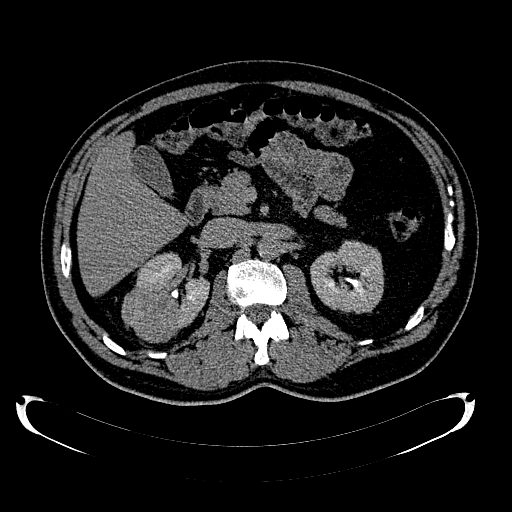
Contrast-enhanced CT (delayed phase), axial slice, soft-tissue window (W 300, L 70).
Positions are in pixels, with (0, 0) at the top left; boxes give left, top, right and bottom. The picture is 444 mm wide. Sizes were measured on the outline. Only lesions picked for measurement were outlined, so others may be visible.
Measured lesion:
- Right renal mass: 55 × 44 mm, mean 60 HU; <box>121 287 179 343</box>
Pathology of the right renal mass: clear cell renal cell carcinoma.